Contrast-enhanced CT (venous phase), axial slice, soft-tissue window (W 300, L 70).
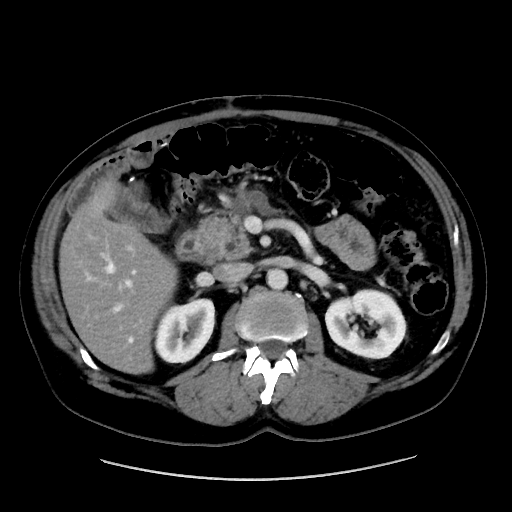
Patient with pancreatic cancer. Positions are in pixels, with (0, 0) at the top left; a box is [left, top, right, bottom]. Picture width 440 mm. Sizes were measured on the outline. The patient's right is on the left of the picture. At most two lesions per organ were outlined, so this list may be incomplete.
[{"finding": "mass in the pancreas", "details": "1.5 cm in long axis, mean 70 HU", "box": "[203, 241, 219, 255]"}]